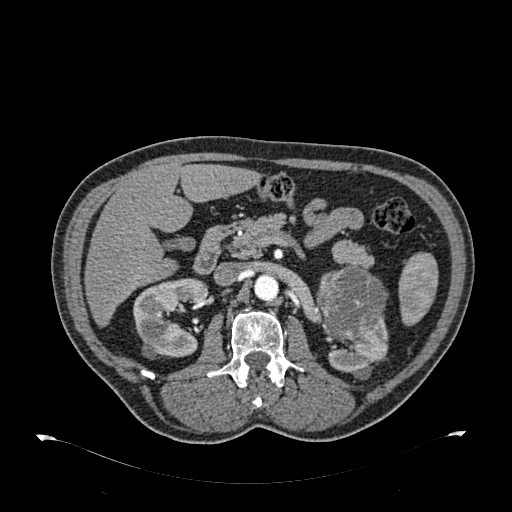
Picture 1: Axial slice of a contrast-enhanced CT (arterial phase), soft-tissue window (W 400, L 40).
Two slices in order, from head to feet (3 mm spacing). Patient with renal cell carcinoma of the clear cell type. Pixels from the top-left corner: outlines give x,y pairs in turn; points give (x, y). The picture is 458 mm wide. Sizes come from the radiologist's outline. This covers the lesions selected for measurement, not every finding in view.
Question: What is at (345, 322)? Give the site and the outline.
Answer: Left renal mass, 6.8 × 6.3 cm, about 30 HU; outline (347,267,358,267,377,277,386,294,380,316,365,332,352,339,326,334,324,330,323,312,317,301,318,288,322,276,330,271).
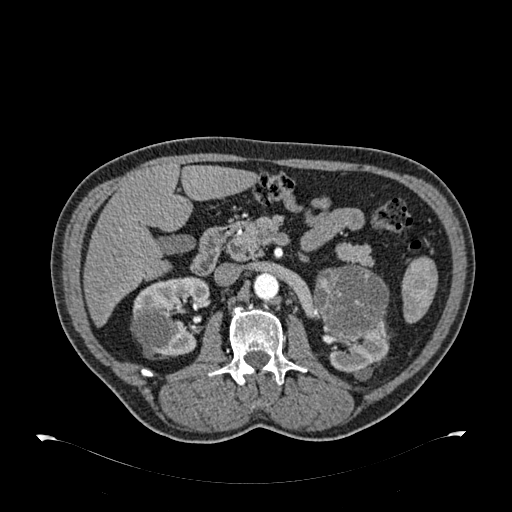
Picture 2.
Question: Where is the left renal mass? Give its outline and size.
Answer: Outline (349,265,364,268,379,276,387,290,387,303,379,325,350,341,342,340,325,331,315,303,317,277,321,271,333,267), 7.2 × 6.8 cm, mean 25 HU.